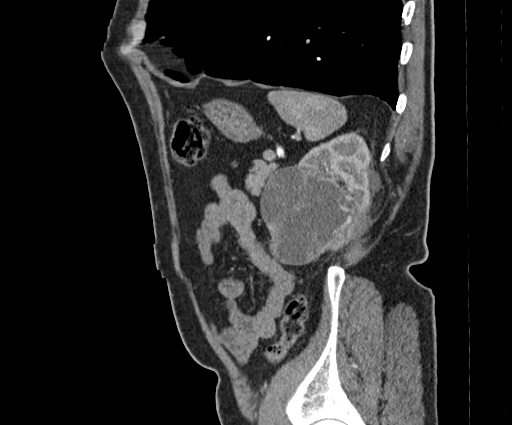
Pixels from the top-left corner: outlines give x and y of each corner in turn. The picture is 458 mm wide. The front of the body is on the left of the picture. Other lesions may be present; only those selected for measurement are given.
[{"finding": "mass in the left kidney", "details": "10.0 × 8.9 cm", "outline": "<outline>294 166 328 173 370 216 364 229 367 230 357 238 350 239 342 247 326 251 299 265 287 264 274 258 269 246 271 234 261 213 261 196 269 177 278 169</outline>"}]
The mass in the left kidney proved to be clear cell RCC.
Sagittal reformat of an arterial-phase CT, soft-tissue window (W 400, L 40).